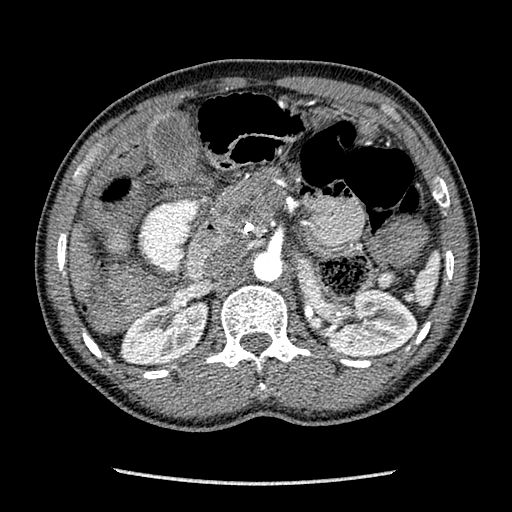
Picture 1: Axial slice of a contrast-enhanced CT, soft-tissue window (W 350, L 50), mean of 3 thin slices.
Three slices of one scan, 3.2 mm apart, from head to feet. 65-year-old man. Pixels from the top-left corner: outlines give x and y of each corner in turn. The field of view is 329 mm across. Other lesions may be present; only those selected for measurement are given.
FINDINGS: A pancreatic mass is seen (38 mm in long axis, averaging 100 HU); <outline>238 190 245 190 267 199 272 214 269 224 254 243 234 247 217 226 214 214 218 206 230 194</outline>.
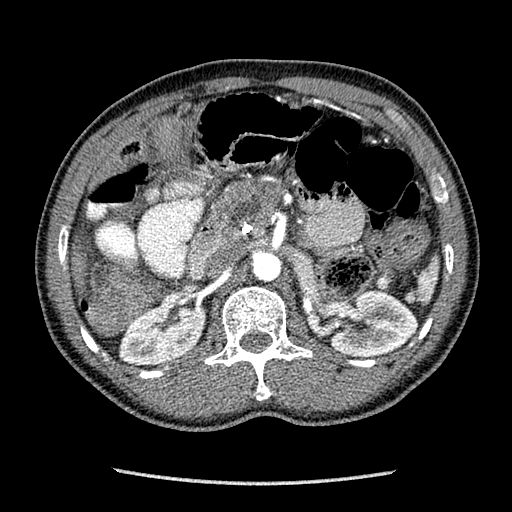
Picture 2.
FINDINGS: The picture shows a pancreatic mass, 44 × 37 mm, mean 90 HU; <outline>241 178 248 178 269 193 274 201 274 210 264 235 256 243 244 246 233 243 224 235 217 219 217 206 233 184</outline>.
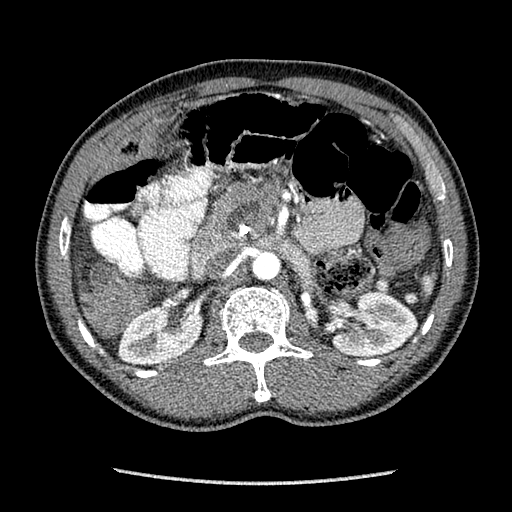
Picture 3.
FINDINGS: Pancreatic mass: 44 × 37 mm, about 90 HU; <outline>251 175 271 191 276 200 276 210 269 228 261 238 253 242 239 242 226 234 217 212 220 200 241 177</outline>.